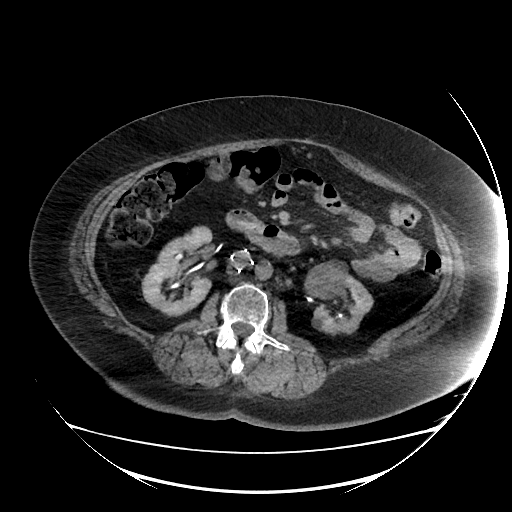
Picture 1: Contrast-enhanced CT, axial slice, soft-tissue window (W 350, L 50).
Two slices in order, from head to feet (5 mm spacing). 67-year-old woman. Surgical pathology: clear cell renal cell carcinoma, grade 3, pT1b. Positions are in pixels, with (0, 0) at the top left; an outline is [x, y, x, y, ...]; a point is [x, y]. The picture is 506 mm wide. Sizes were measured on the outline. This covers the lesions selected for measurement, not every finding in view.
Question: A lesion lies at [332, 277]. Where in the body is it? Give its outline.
Answer: Mass in the left kidney, 50 × 38 mm; outline [333, 259, 344, 261, 347, 264, 348, 268, 347, 278, 344, 288, 338, 296, 331, 299, 320, 299, 309, 295, 305, 291, 304, 287, 305, 277, 307, 271, 312, 267].
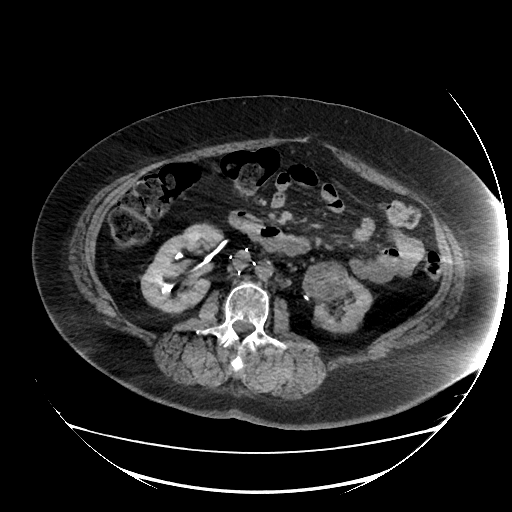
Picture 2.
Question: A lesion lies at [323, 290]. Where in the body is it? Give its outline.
Answer: Mass in the left kidney, 48 × 41 mm; outline [334, 260, 343, 264, 347, 271, 347, 283, 343, 293, 334, 300, 324, 302, 306, 295, 302, 283, 306, 270, 316, 263].